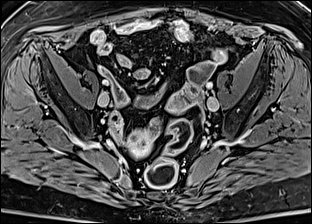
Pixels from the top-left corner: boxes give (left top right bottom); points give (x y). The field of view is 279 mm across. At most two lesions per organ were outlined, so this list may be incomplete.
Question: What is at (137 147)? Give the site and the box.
Answer: Outer part of the uterus, 2.9 × 2.4 cm; box (126 127 152 158).
Axial slice of a post-contrast fat-suppressed T1-weighted MRI.